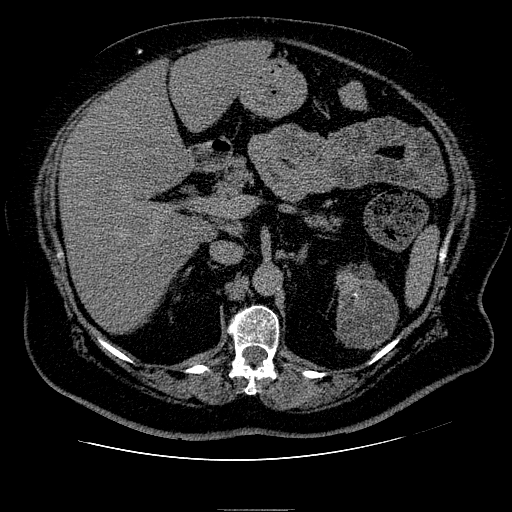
Contrast-enhanced CT (delayed phase), axial slice, soft-tissue window (W 300, L 70).
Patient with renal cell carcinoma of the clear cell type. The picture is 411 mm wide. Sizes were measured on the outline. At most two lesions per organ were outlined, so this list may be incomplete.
The picture shows a left renal mass, 5.8 cm in long axis.